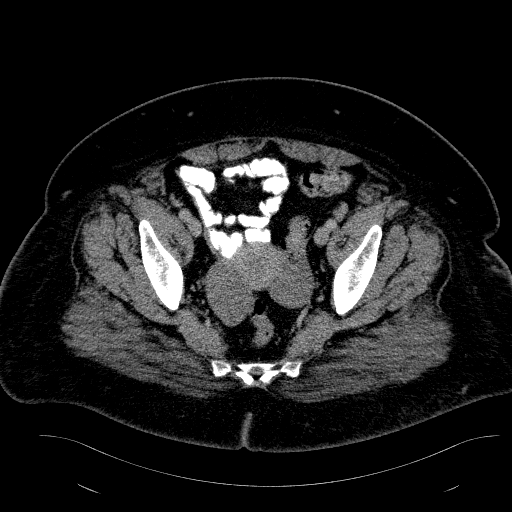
Picture 1: Axial slice of a CT, soft-tissue window (W 300, L 70).
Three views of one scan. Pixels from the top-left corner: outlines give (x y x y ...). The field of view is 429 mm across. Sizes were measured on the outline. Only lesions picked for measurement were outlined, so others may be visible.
FINDINGS:
1. The picture shows the region outlined for the tumor in the uterus, 24 mm in long axis, averaging 65 HU; outline (255 253 266 254 270 256 272 261 271 270 260 279 254 279 248 274 245 266 246 259 250 254).
2. Left pelvic lymph node: 18 × 12 mm, about 50 HU; outline (342 201 347 203 348 210 343 219 338 221 335 217 333 211 334 207).
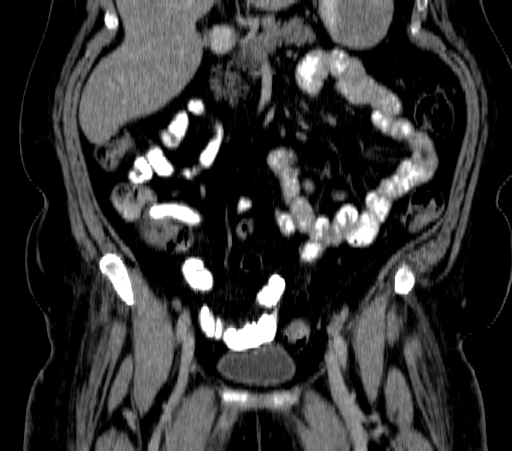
Picture 2: CT, coronal reformat, soft-tissue window (W 300, L 70).
FINDINGS: A left pelvic lymph node is seen (11 mm in short axis, mean 50 HU); outline (343 305 346 305 348 308 348 314 344 323 343 327 339 331 332 335 329 335 327 332 327 327 331 321 334 312 339 310).
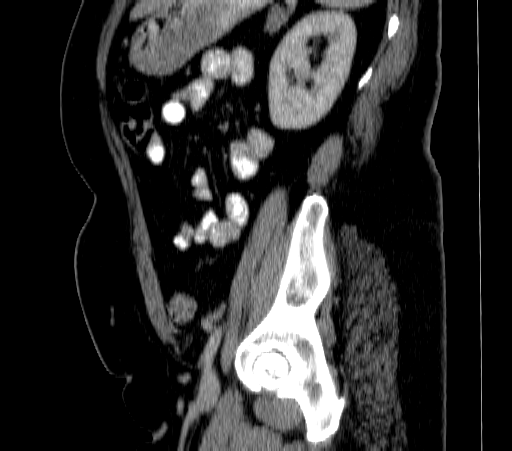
Picture 3: Sagittal reformat of a CT, soft-tissue window (W 300, L 70).
FINDINGS: A left pelvic lymph node is seen (29 × 12 mm, about 45 HU); outline (223 301 225 306 221 317 215 323 211 331 206 331 201 325 201 319 204 315).
Whole left pelvic lymph node: 18 × 12 × 30 mm (long axis, short axis, height); volume about 3.0 mL.
IMPRESSION: Tissue diagnosis of the tumor in the uterus: endometrioid adenocarcinoma of the endometrium.